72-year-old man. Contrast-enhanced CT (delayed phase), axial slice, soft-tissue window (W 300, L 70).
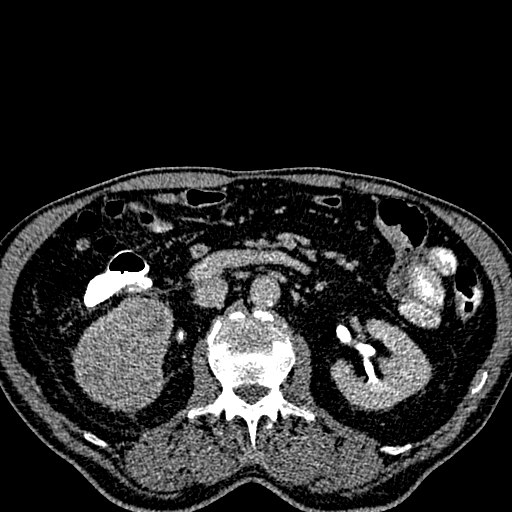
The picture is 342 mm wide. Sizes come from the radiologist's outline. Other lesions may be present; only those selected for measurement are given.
- Outlined region in the right kidney: 80 × 64 mm
Pathology of the tumor in the right kidney: clear cell renal cell carcinoma.